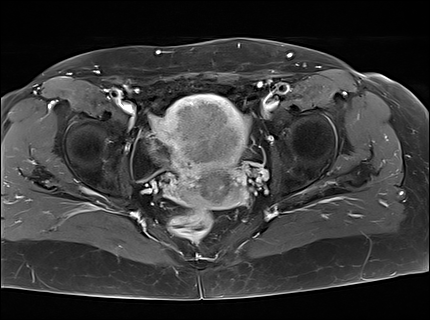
Post-contrast fat-suppressed T1-weighted MRI, axial slice.
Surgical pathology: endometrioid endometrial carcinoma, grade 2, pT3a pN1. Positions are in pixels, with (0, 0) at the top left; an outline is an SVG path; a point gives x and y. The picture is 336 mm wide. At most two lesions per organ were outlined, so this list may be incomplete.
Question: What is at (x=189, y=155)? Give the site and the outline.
Answer: Uterus with the tumor inside it, 68 × 66 mm; outline M196 94H213L227 99L236 107L243 122L244 144L234 163L222 168L188 172L175 165L172 159L171 143L164 118L166 111L174 102Z.